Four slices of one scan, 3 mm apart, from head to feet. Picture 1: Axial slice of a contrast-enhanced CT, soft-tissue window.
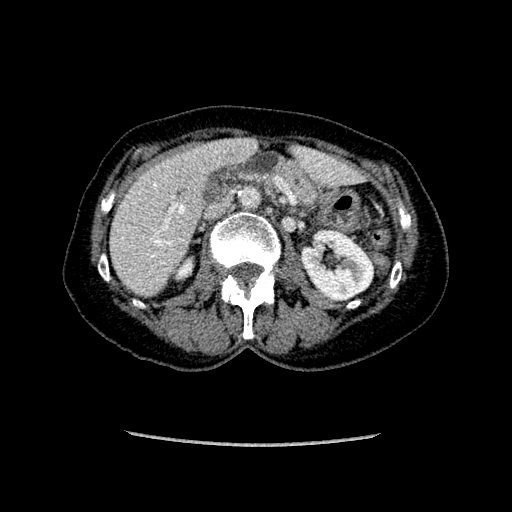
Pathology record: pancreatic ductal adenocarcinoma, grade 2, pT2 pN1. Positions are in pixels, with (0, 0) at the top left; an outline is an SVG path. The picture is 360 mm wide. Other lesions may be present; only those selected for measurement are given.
Measured lesion: Outer part of the tumor in the pancreas: 28 × 16 mm; outline M289 159L295 161L299 165L300 167V172L296 177L288 180L284 179L280 175L276 174L271 178L268 186H266L264 184L271 168L276 162L280 160Z.
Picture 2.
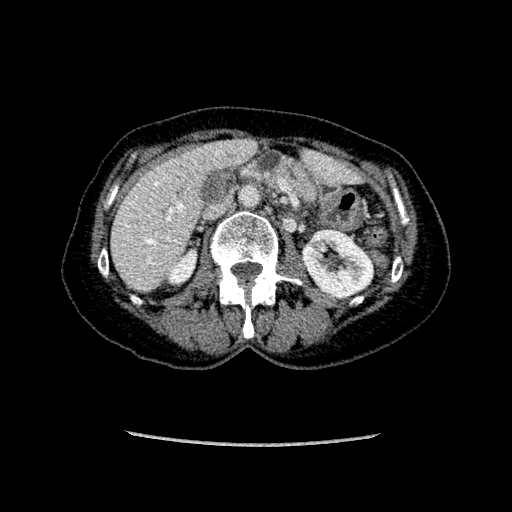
The picture shows a tumor in the pancreas, 32 × 22 mm; outline M287 159L298 163L308 178L309 186L307 192L301 196L295 194L291 184L281 177L272 186H266L265 182L272 169L281 161Z.
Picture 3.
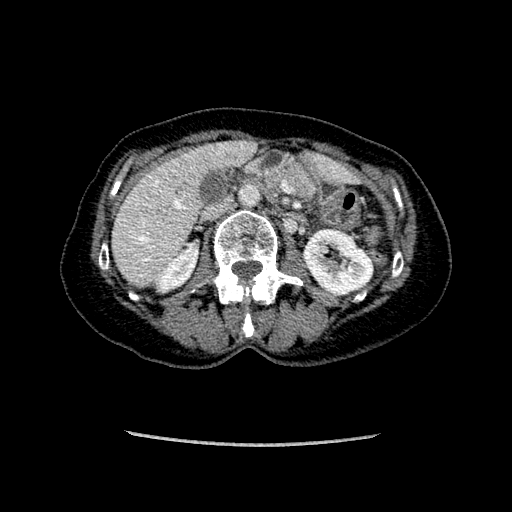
A tumor in the pancreas is seen (36 × 20 mm); outline M292 161L298 162L310 177L314 191L310 196L299 197L293 186L283 179L279 183L277 191L269 193L265 190V179L282 163Z.
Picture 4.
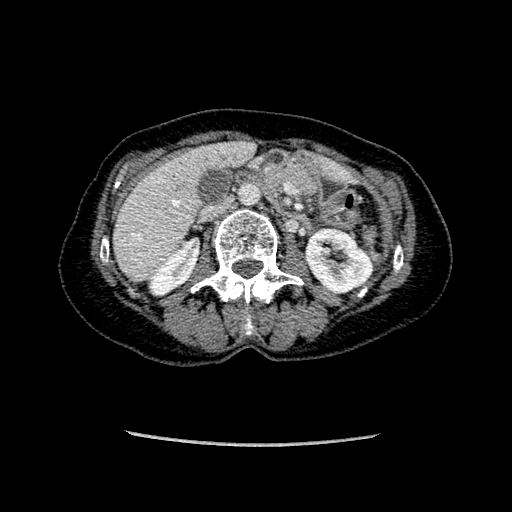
A tumor in the pancreas is seen (39 × 24 mm); outline M289 163L308 171L317 188L315 194L308 196L303 195L293 183L284 182L280 186L277 196L269 197L264 192L263 181L271 168L279 164Z.